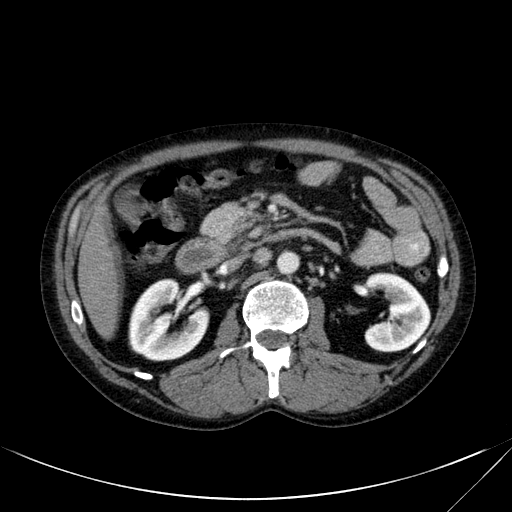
Axial slice of a contrast-enhanced CT, soft-tissue window (W 350, L 50).
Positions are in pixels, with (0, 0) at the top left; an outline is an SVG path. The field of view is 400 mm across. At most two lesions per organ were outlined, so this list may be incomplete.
Measured lesion: A retroperitoneal lymph node is seen (1.9 × 1.4 cm); outline M265 246L273 251V254L268 264L262 269L252 262V258L258 249Z.